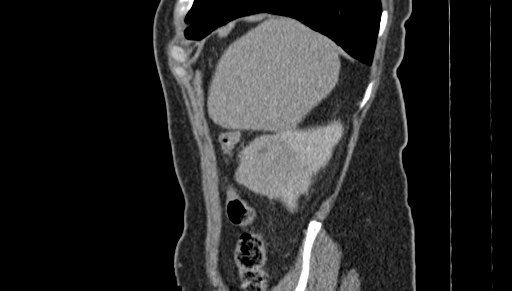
TECHNIQUE: Sagittal reformat of a delayed-phase CT, soft-tissue window (W 400, L 40).
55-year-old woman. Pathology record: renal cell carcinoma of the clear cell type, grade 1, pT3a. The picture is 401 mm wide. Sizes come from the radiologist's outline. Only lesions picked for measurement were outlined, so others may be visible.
FINDINGS: The picture shows a left renal mass, 53 × 50 mm.